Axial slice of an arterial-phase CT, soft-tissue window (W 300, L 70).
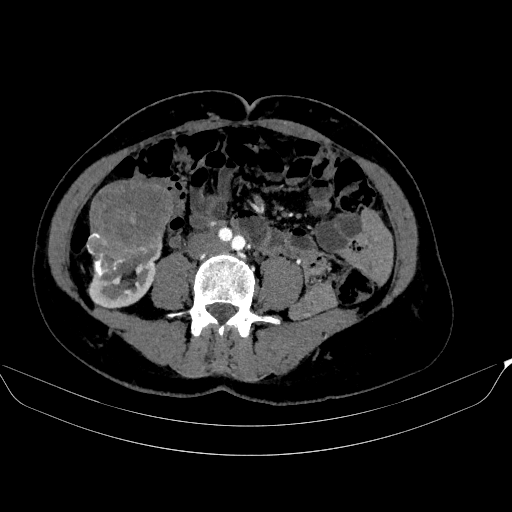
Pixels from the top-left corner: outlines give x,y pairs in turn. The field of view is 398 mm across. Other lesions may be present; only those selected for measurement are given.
FINDINGS:
1. The picture shows a lesion in the right kidney, 36 × 20 mm, about 85 HU; outline (92,234,101,237,119,261,117,270,109,276,102,276,95,270,93,257,87,247,88,238).
2. Mass in the right kidney: 68 × 61 mm, mean 45 HU; outline (120,180,139,180,159,186,169,193,172,202,170,216,158,241,146,253,136,257,124,257,115,254,99,234,92,231,89,224,89,211,96,194,105,185).
IMPRESSION: Pathology of the mass in the right kidney: clear cell renal cell carcinoma.